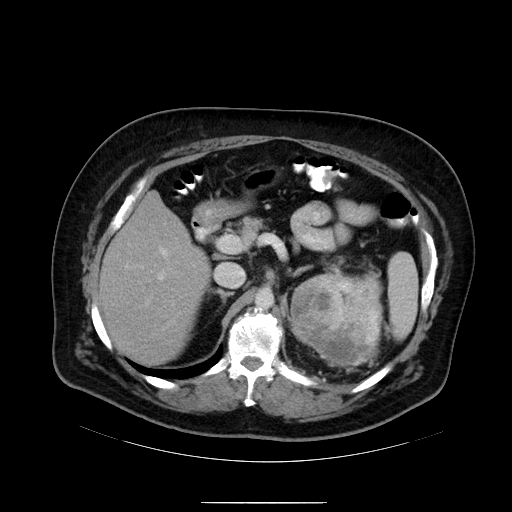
Picture 1: Axial slice of a contrast-enhanced CT, soft-tissue window (W 350, L 50).
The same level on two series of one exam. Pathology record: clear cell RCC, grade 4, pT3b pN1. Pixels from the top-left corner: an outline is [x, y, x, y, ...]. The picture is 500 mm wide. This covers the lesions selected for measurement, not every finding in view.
FINDINGS: Tumor in the left kidney: 102 × 92 mm, mean 80 HU; outline [315, 275, 370, 275, 379, 279, 382, 290, 382, 317, 378, 350, 372, 358, 357, 365, 332, 365, 321, 353, 294, 335, 291, 318, 292, 296, 296, 287].
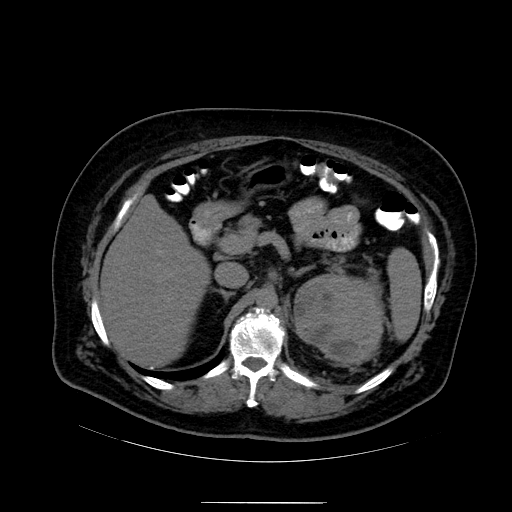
Picture 2: Axial slice of a contrast-enhanced CT (delayed phase), soft-tissue window (W 400, L 90).
FINDINGS: Tumor in the left kidney: 99 mm in long axis, averaging 55 HU; outline [326, 274, 373, 276, 378, 278, 382, 287, 383, 318, 379, 345, 374, 356, 359, 363, 342, 363, 329, 358, 299, 337, 294, 316, 294, 299, 297, 290, 305, 281].
Mean attenuation of the tumor in the left kidney: 80 HU on picture 1 and 55 HU on picture 2 (delayed phase).